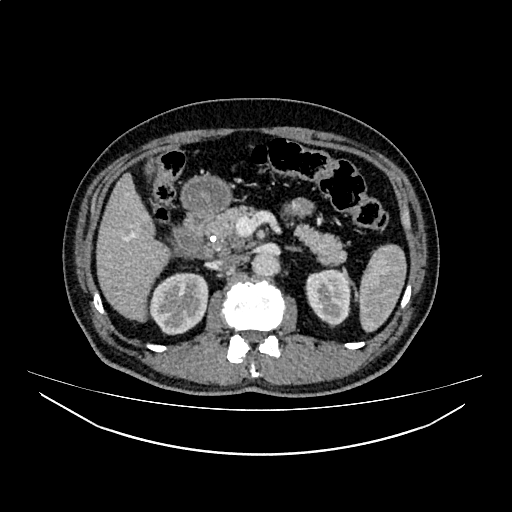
Picture 1: Contrast-enhanced CT, axial slice, soft-tissue window (W 350, L 50).
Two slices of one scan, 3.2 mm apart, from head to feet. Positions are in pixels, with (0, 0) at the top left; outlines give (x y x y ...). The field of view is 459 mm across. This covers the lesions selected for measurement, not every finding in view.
- Outer part of the mass in the head of the pancreas: 14 × 12 mm; outline (236 236 243 237 244 241 243 247 235 248 232 247 230 243 230 238)
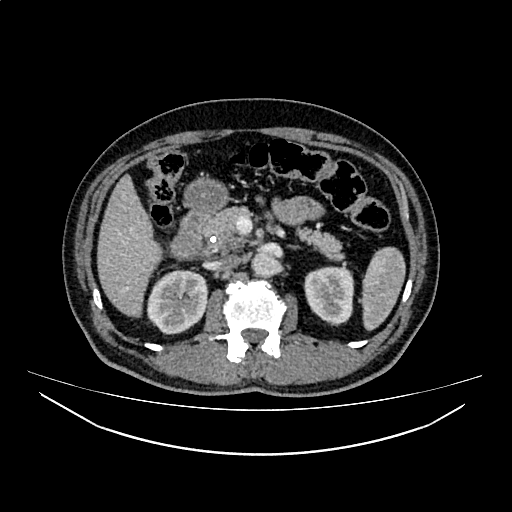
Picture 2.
- Mass in the head of the pancreas: 23 × 18 mm, about 50 HU; outline (227 230 235 230 241 232 244 236 244 245 236 249 224 247 221 240 223 232)
Pathology of the mass in the head of the pancreas: pancreatic ductal adenocarcinoma.